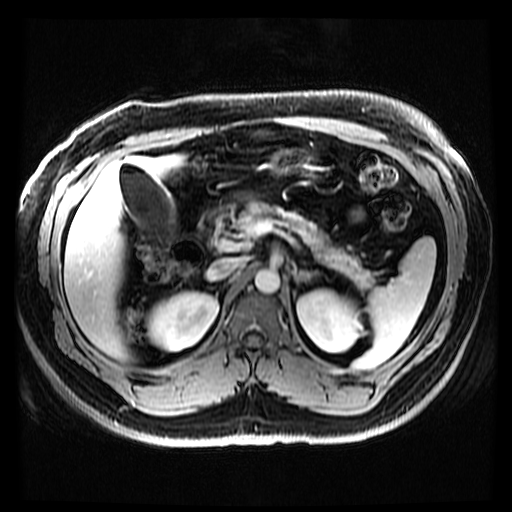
Post-contrast fat-suppressed T1-weighted MRI, axial slice.
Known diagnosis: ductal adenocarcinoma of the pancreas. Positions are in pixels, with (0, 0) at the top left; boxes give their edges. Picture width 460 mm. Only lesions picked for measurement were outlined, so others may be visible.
Measured lesion:
- Retroperitoneal lymph node: 3.2 × 1.2 cm; box (left=218, top=238, right=253, bottom=252)